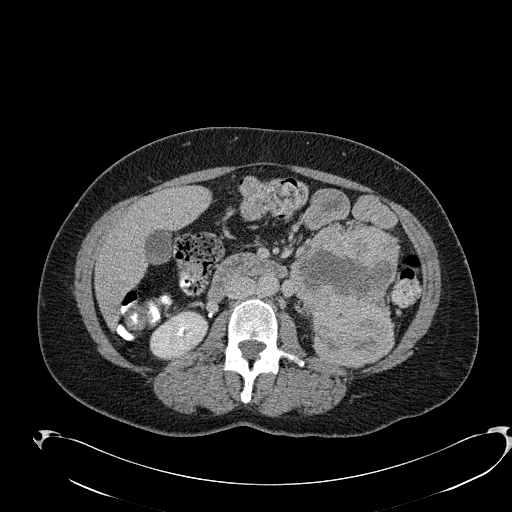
Axial slice of a CT, soft-tissue window (W 400, L 40).
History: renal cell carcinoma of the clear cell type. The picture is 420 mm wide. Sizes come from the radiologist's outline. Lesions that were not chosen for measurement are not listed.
Mass in the left kidney: 117 mm in long axis.